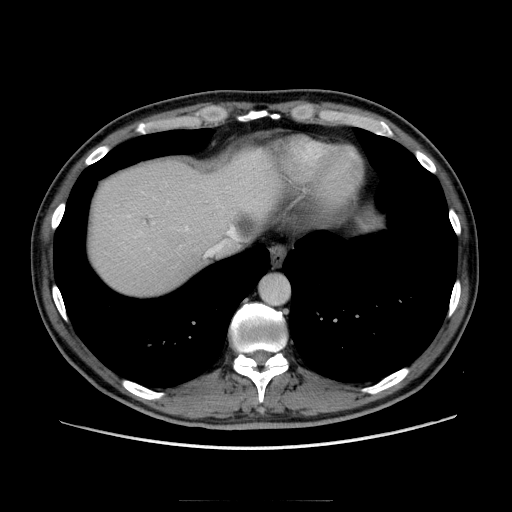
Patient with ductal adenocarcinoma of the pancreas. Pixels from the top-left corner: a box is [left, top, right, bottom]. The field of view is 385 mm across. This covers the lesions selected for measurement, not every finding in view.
[{"finding": "lesion in the liver", "details": "20 × 18 mm", "box": "[234, 212, 257, 237]"}]
Axial slice of a contrast-enhanced CT, soft-tissue window.